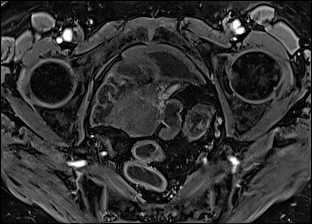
Picture 1: Post-contrast fat-suppressed T1-weighted MRI, oblique axial slice.
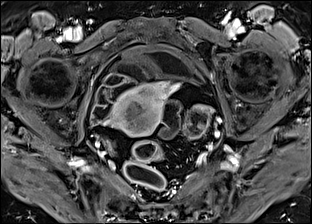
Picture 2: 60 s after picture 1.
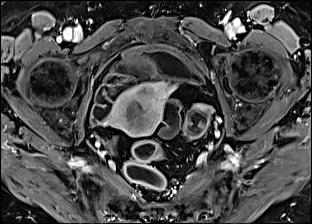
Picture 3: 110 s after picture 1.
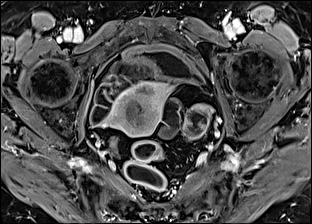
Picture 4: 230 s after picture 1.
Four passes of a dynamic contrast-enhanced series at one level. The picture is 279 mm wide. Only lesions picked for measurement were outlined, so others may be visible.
The picture shows the tumor-bearing uterus, 6.2 cm in long axis.
Signal of the tumor-bearing uterus, relative to picture 1: 2.2× on picture 2, 2.2× on picture 3 and 2.2× on picture 4.
Tissue diagnosis of the tumor in the uterus: endometrioid adenocarcinoma of the endometrium.